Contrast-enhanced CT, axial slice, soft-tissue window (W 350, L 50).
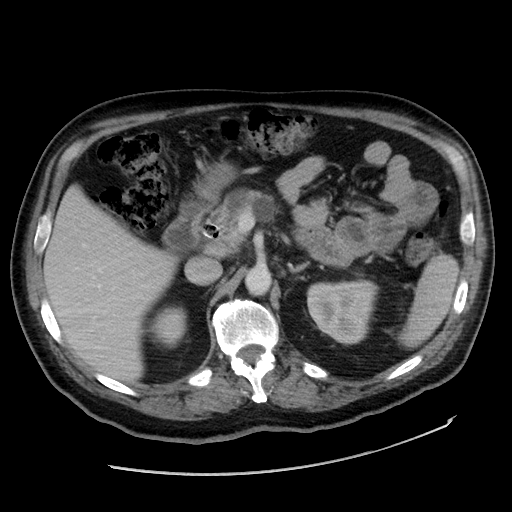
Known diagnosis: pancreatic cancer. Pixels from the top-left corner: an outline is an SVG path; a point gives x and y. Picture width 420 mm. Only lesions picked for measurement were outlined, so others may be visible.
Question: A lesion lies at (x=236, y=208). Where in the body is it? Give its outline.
Answer: Tumor in the pancreas, 26 × 16 mm; outline M236 188H245L247 193L244 204L236 214L230 215L226 211L225 201L228 194Z.